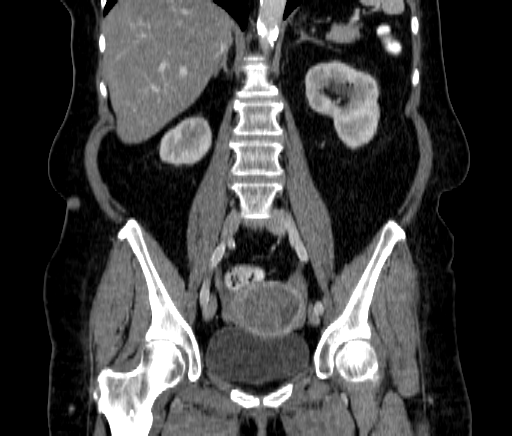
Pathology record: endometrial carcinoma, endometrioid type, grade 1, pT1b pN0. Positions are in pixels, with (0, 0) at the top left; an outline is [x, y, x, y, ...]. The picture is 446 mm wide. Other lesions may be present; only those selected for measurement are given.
FINDINGS: The tumor-bearing uterus is seen (67 mm in long axis, mean 65 HU); outline [259, 281, 279, 281, 301, 290, 305, 299, 306, 311, 303, 320, 292, 331, 281, 335, 258, 335, 237, 326, 232, 322, 231, 308, 238, 290].
Coronal reformat of a contrast-enhanced CT, soft-tissue window (W 400, L 90).